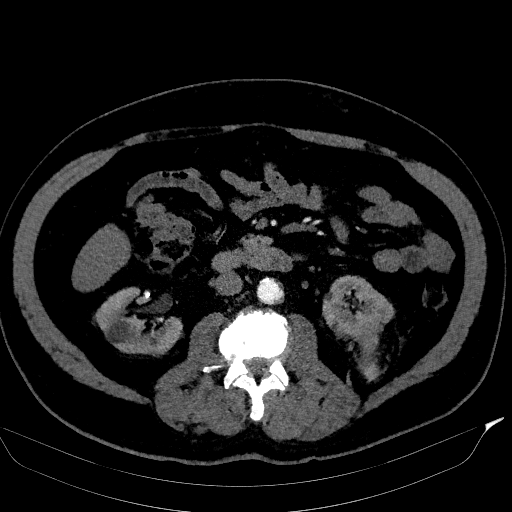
Axial slice of a contrast-enhanced CT (arterial phase), soft-tissue window (W 300, L 70).
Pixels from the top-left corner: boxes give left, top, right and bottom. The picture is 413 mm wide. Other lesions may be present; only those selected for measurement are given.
The picture shows the edge of the tumor in the left kidney, 5.0 × 1.7 cm; <box>358 320 382 381</box>.